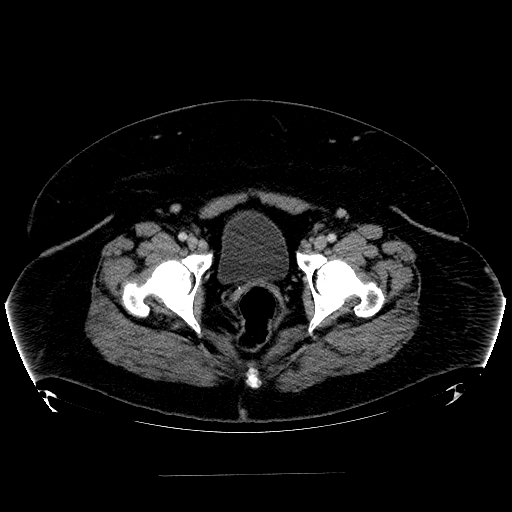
Picture 1: Axial slice of a contrast-enhanced CT, soft-tissue window (W 300, L 70).
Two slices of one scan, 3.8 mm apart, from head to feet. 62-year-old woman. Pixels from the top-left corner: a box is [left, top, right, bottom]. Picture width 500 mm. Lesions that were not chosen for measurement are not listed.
[{"finding": "right pelvic lymph node", "details": "1.1 cm in short axis, about 85 HU", "box": "[198, 238, 208, 250]"}, {"finding": "left pelvic lymph node", "details": "1.2 × 0.8 cm, mean 70 HU", "box": "[301, 239, 311, 248]"}]
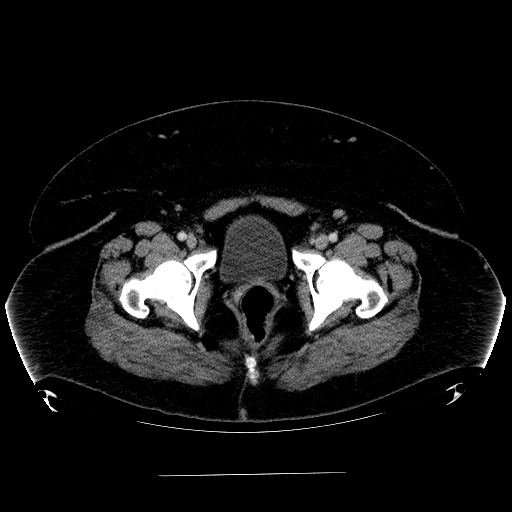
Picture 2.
[{"finding": "edge of the right pelvic lymph node", "details": "0.8 cm in short axis", "box": "[198, 239, 205, 247]"}]